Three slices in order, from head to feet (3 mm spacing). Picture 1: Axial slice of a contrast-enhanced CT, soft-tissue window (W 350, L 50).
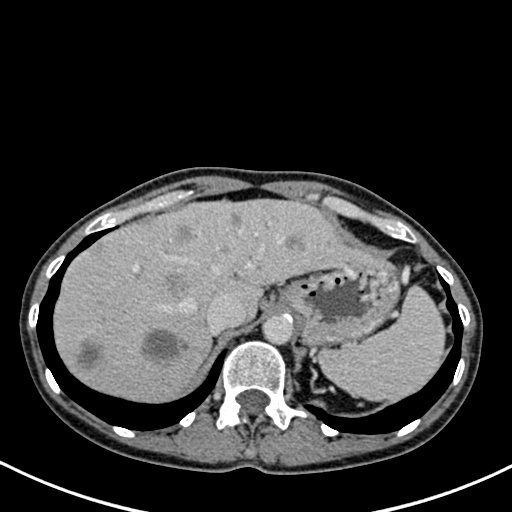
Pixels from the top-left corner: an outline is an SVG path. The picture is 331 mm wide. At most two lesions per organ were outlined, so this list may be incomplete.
Measured lesion: Hepatic mass: 27 mm in long axis, about 35 HU; outline M154 327H164L174 331L178 335L179 340V353L177 358L173 362L168 364H155L144 358L140 350V342L144 332Z.
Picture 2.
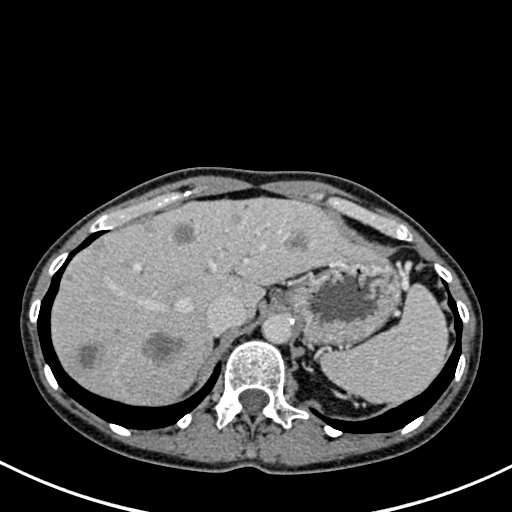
The picture shows a hepatic mass, 24 mm in long axis, mean 40 HU; outline M153 331H166L173 335L175 338V357L171 363L166 365H157L153 363L142 352L141 345L144 338Z.
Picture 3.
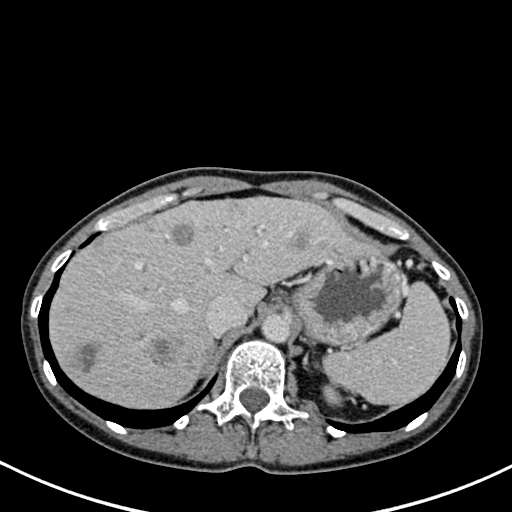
Hepatic mass: 19 × 18 mm, averaging 55 HU; outline M157 337H164L167 338L171 342L172 345V357L167 364L163 365H157L152 363L148 359L146 354V347L149 340Z.